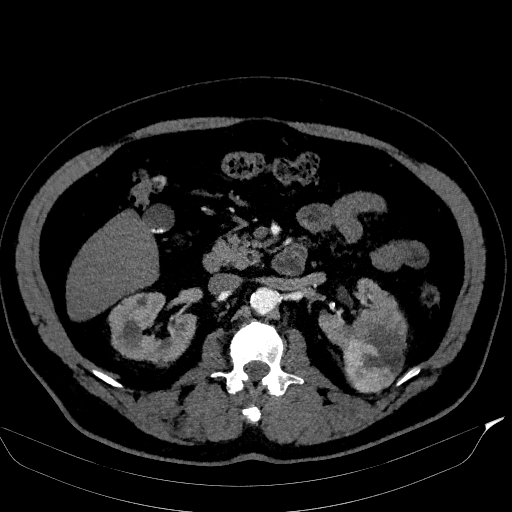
Picture 1: Contrast-enhanced CT (arterial phase), axial slice, soft-tissue window (W 300, L 70).
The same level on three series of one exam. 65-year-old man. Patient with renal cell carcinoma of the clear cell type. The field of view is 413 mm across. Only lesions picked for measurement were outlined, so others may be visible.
FINDINGS: The picture shows a left renal mass, 80 mm in long axis, mean 50 HU.
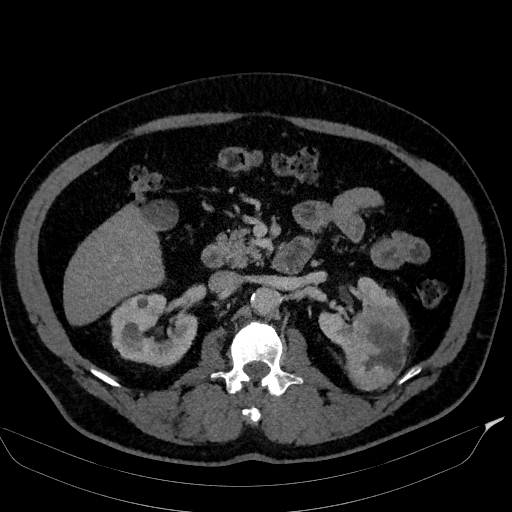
Picture 2: Axial slice of a contrast-enhanced CT (venous phase), soft-tissue window (W 400, L 90).
FINDINGS: The picture shows a left renal mass, 79 × 57 mm, mean 55 HU.
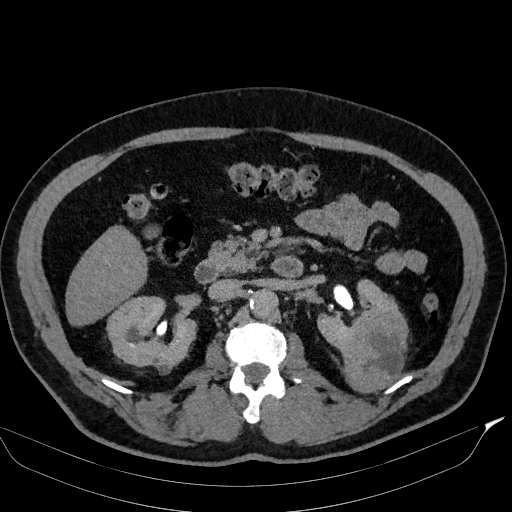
Picture 3: Delayed-phase CT, axial slice, soft-tissue window (W 350, L 50).
FINDINGS: A left renal mass is seen (76 mm in long axis, mean 40 HU).
Mean attenuation of the left renal mass: 50 HU on picture 1 (arterial phase), 55 HU on picture 2 (venous phase) and 40 HU on picture 3 (delayed phase).